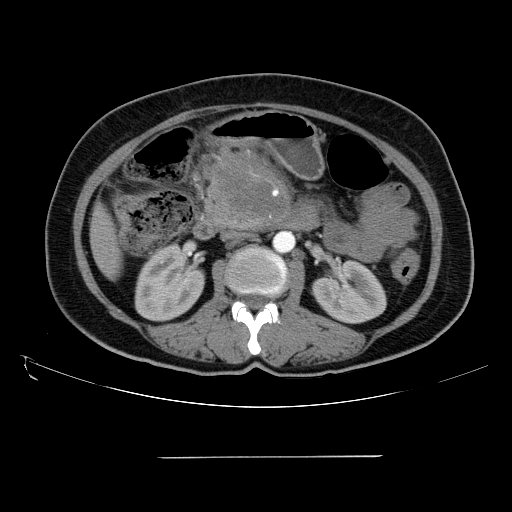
Picture 1: Axial slice of a contrast-enhanced CT, soft-tissue window (W 350, L 50).
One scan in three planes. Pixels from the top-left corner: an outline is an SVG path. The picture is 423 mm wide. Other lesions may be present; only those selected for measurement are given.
Selected for measurement:
- Tumor in the head of the pancreas: 79 × 66 mm, mean 55 HU; outline M224 145L231 152L248 150L279 176L289 198V208L280 221L265 228L228 229L219 227L207 218L206 194L214 181L211 171L217 162L220 146Z
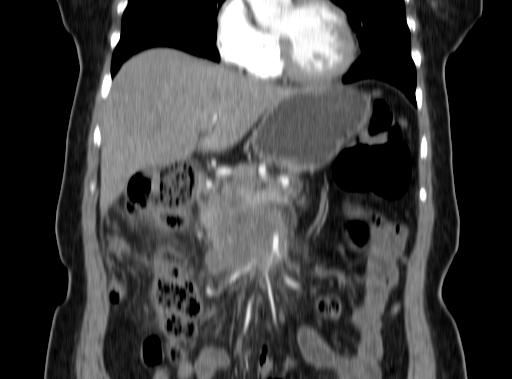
Picture 2: Contrast-enhanced CT, coronal reformat, soft-tissue window (W 350, L 50).
- Mesenteric lymph node: 26 × 23 mm, about 60 HU; outline M251 163L256 164L257 168L255 174L258 180L256 184L233 185L237 183L231 180L234 173L235 164Z
- Tumor in the head of the pancreas: 79 × 68 mm, averaging 55 HU; outline M217 201H238L235 205L279 206L285 213L283 218L288 229V246L281 253L280 263L245 273L209 271L206 264L215 257L211 253L215 251L210 250L215 245L208 230L216 213L213 203Z
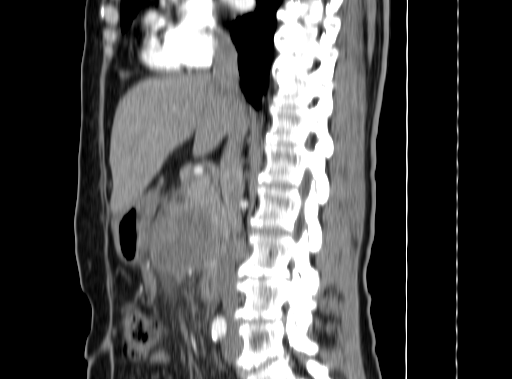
Picture 3: Sagittal reformat of a contrast-enhanced CT, soft-tissue window (W 350, L 50).
- Mesenteric lymph node: 21 × 17 mm, about 65 HU; outline M185 163H193V170L191 173L198 178L196 180L190 183L189 185H182L179 177L181 168Z
- Tumor in the head of the pancreas: 83 mm in long axis, averaging 50 HU; outline M186 201V205L223 204L225 208L223 213L227 220L230 236L224 251L227 254L215 264L199 267L188 273L172 275V280H159L160 275L155 272L150 259L151 254L149 246L152 237L149 233L163 209L162 206L165 205L163 202Z
Over the whole scan the tumor in the head of the pancreas measures 79 × 66 mm across and 66 mm from top to bottom, about 160 mL.
The tumor in the head of the pancreas proved to be ductal adenocarcinoma of the pancreas.